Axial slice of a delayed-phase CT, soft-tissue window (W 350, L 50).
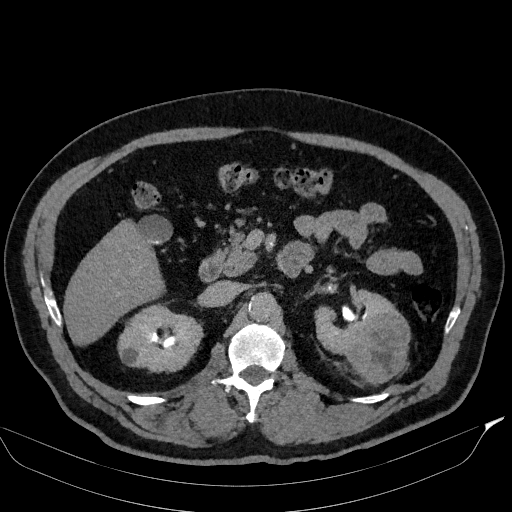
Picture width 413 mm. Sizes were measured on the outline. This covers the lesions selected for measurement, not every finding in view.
Selected for measurement: The picture shows a left renal mass, 7.3 × 5.6 cm.
Pathology of the left renal mass: clear cell renal cell carcinoma.